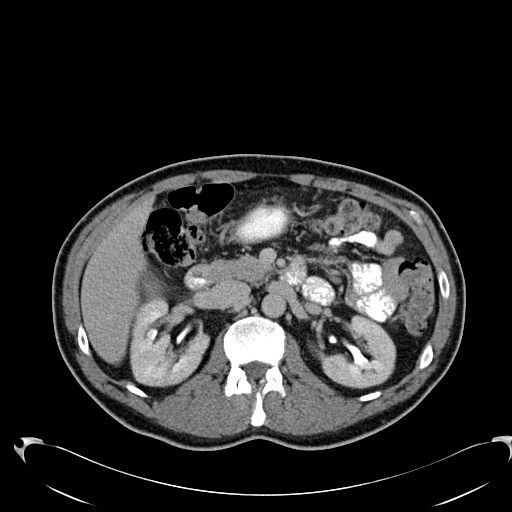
Picture 1: Axial slice of a delayed-phase CT, soft-tissue window (W 350, L 50), mean of 3 thin slices.
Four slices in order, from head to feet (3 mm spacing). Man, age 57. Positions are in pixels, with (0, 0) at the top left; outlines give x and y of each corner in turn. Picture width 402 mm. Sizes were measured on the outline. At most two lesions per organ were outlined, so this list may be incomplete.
[{"finding": "edge of the tumor in the right kidney", "details": "18 mm in long axis", "outline": "<outline>148 277 157 278 161 290 159 296 151 298 147 298 143 287 145 279</outline>"}]
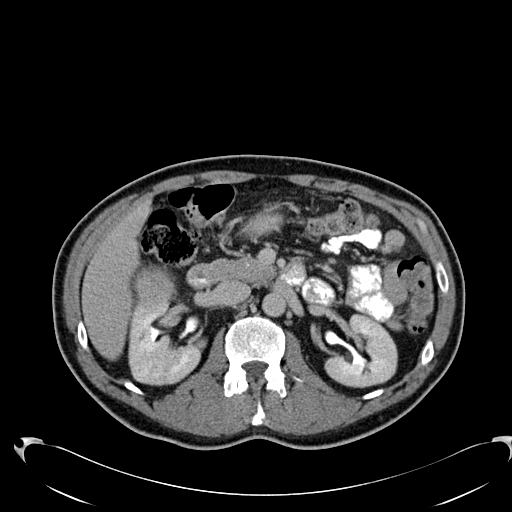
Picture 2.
[{"finding": "outer part of the tumor in the right kidney", "details": "32 × 29 mm", "outline": "<outline>155 267 166 271 171 276 173 282 173 290 168 299 164 301 149 303 143 302 137 296 134 289 134 281 140 271</outline>"}]
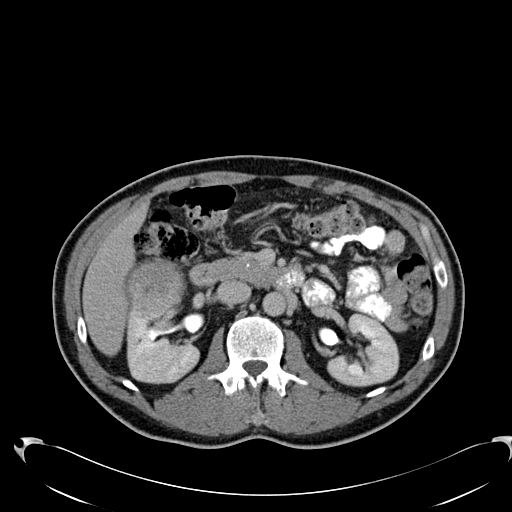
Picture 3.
[{"finding": "edge of the tumor in the right kidney", "details": "46 × 40 mm", "outline": "<outline>153 261 170 263 177 268 183 280 184 289 182 297 175 305 162 311 153 311 138 305 130 297 127 288 130 273 136 268</outline>"}]
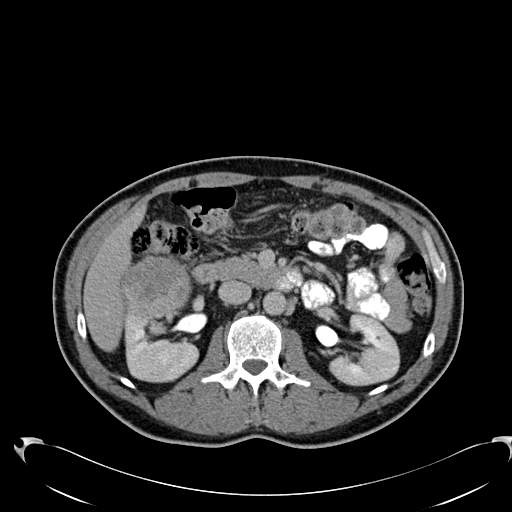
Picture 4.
[{"finding": "tumor in the right kidney", "details": "54 × 48 mm, averaging 60 HU", "outline": "<outline>152 257 163 257 178 262 187 272 190 283 186 302 159 317 134 310 127 303 123 291 125 272 137 263</outline>"}]
The tumor in the right kidney proved to be clear cell RCC.